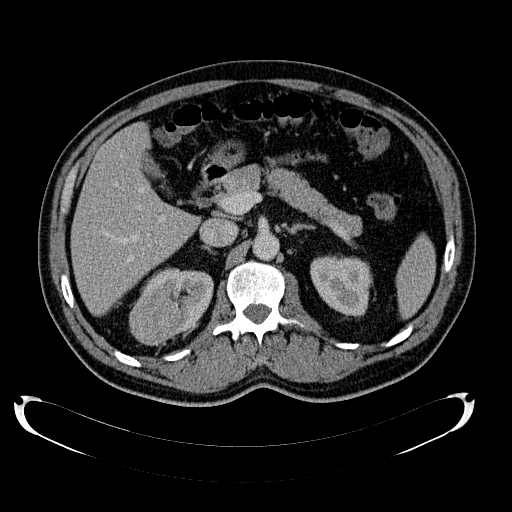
Venous-phase CT, axial slice, soft-tissue window (W 360, L 60), mean of 3 thin slices.
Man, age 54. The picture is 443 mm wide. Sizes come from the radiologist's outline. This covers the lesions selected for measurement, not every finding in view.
- Right renal mass: 4.6 cm in long axis, mean 80 HU
Pathology of the right renal mass: renal cell carcinoma of the clear cell type.